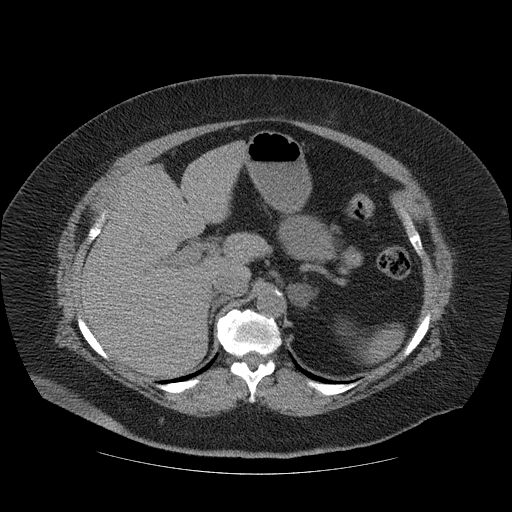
Picture 1: Axial slice of a CT, soft-tissue window (W 400, L 40).
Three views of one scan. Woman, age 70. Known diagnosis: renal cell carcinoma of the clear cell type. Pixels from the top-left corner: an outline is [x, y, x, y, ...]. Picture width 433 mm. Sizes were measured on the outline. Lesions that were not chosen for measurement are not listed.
A left adrenal lesion is seen (25 × 20 mm, about 5 HU); outline [292, 283, 307, 284, 311, 286, 314, 294, 305, 306, 297, 306, 290, 302, 286, 290, 288, 284].
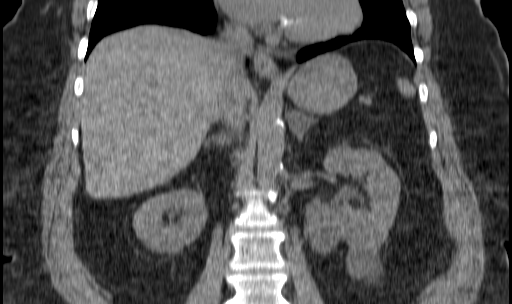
Picture 2: Coronal reformat of a CT, soft-tissue window (W 400, L 40).
The picture shows a left adrenal lesion, 28 × 22 mm, averaging 5 HU; outline [290, 111, 299, 111, 314, 120, 303, 134, 302, 141, 298, 141, 290, 129, 285, 117, 286, 113]. A left renal mass is seen (47 × 25 mm, about 15 HU); outline [318, 199, 335, 205, 337, 241, 327, 253, 320, 253, 312, 248, 305, 219, 308, 205].
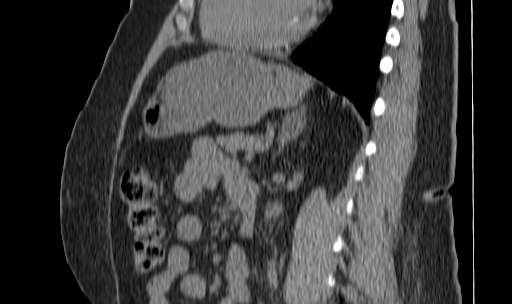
Picture 3: Sagittal reformat of a CT, soft-tissue window (W 400, L 40).
The picture shows the edge of the left renal mass, 14 × 12 mm; outline [269, 205, 278, 205, 281, 206, 281, 213, 279, 216, 270, 216, 266, 214]. The picture shows a left adrenal lesion, 33 mm in long axis, mean 5 HU; outline [300, 106, 304, 106, 305, 109, 305, 114, 307, 117, 305, 118, 306, 120, 304, 129, 297, 136, 294, 141, 288, 141, 283, 136, 280, 130, 280, 127, 282, 121, 286, 115, 290, 112, 299, 107].
Whole left adrenal lesion: 25 × 20 × 30 mm (long axis, short axis, height); volume about 6.0 mL.